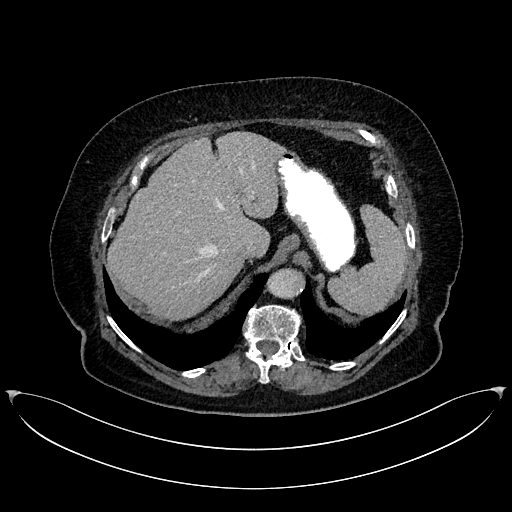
Picture 1: Contrast-enhanced CT (venous phase), axial slice, soft-tissue window (W 360, L 60).
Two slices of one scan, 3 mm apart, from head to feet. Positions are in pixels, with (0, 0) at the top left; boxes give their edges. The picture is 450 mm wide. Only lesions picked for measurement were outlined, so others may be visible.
FINDINGS: The picture shows a lesion in the liver, 8 × 6 mm; box (left=251, top=196, right=259, bottom=203).
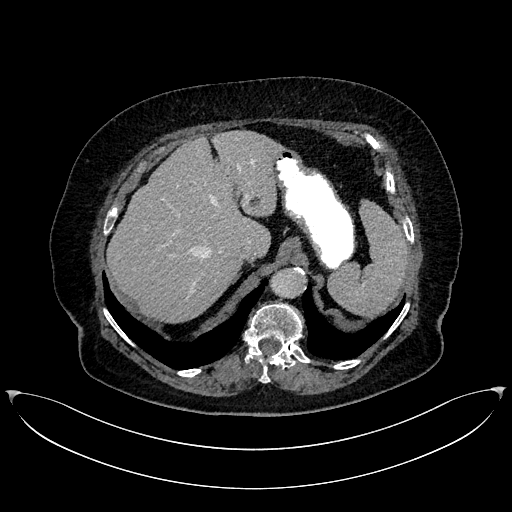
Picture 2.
FINDINGS: The picture shows a lesion in the liver, 11 × 9 mm; box (left=249, top=195, right=259, bottom=206).